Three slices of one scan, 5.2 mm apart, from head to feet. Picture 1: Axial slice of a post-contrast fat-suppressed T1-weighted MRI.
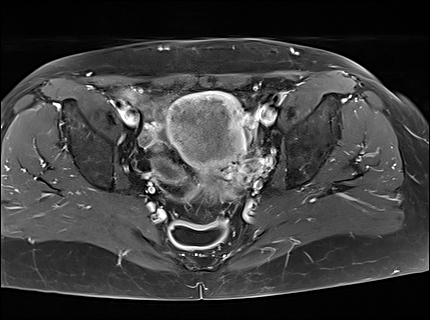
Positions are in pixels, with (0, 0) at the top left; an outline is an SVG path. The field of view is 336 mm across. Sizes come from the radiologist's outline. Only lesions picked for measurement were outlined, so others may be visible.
FINDINGS: The picture shows the uterus (wall and tumor together), 6.6 × 6.3 cm; outline M203 91H218L231 95L241 105L243 113L239 124L240 150L230 163L210 170H198L188 165L168 140L166 128V117L170 104L184 96Z.
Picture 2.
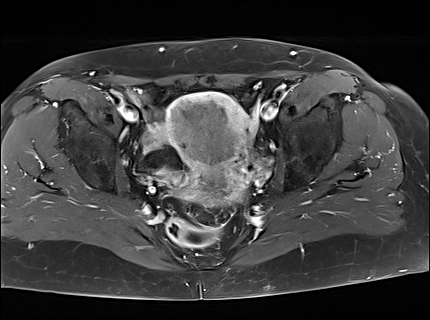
FINDINGS: The picture shows the uterus (wall and tumor together), 6.8 × 6.3 cm; outline M211 91L231 96L245 113L241 151L236 161L227 166L207 170L191 168L168 140L167 108L175 99L186 94Z.
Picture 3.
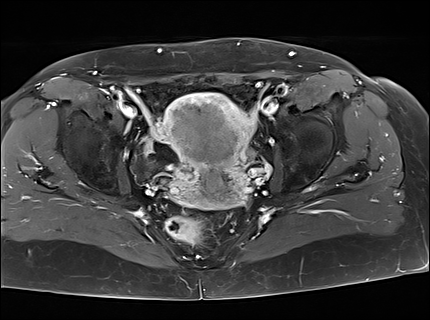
FINDINGS: The picture shows the uterus (wall and tumor together), 6.7 × 6.2 cm; outline M210 92L222 94L237 108L245 124L239 152L234 161L221 167H186L170 146L162 117L168 105L183 96Z.
IMPRESSION: Pathology of the tumor in the uterus: endometrioid endometrial carcinoma.